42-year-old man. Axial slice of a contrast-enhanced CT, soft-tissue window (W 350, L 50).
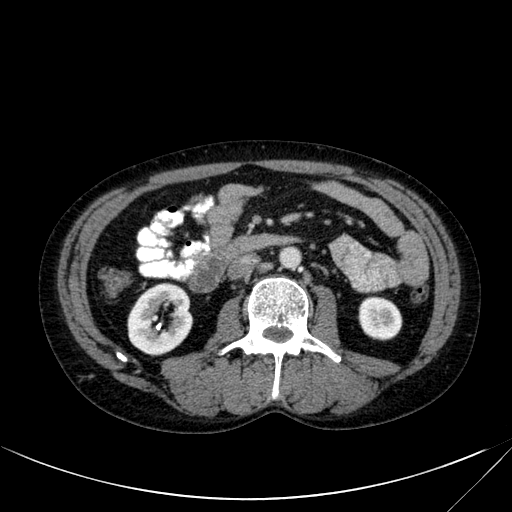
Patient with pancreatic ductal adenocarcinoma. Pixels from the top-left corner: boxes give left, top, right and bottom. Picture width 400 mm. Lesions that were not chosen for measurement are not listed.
Selected for measurement: A retroperitoneal lymph node is seen (9 mm in short axis, mean 65 HU); <box>256 262 274 273</box>.